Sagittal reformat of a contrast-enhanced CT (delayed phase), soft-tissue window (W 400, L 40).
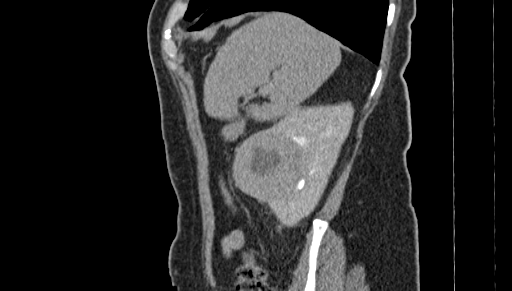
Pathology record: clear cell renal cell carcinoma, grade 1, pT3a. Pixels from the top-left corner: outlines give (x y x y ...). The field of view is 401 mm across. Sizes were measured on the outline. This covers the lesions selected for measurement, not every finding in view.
Tumor in the left kidney: 60 × 56 mm, averaging 60 HU; outline (267 129 276 129 299 148 307 161 297 175 293 192 285 199 267 201 245 192 234 179 234 157 245 139 250 135).